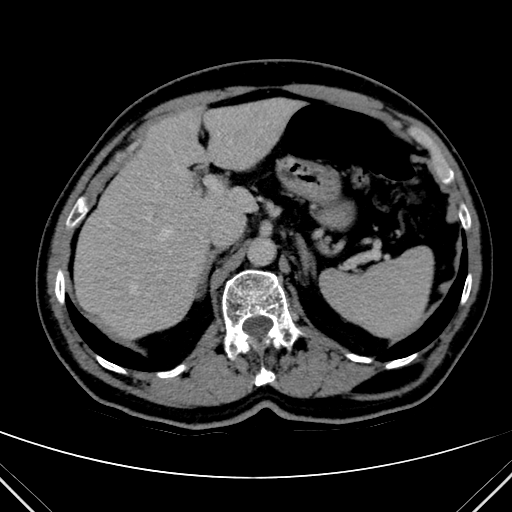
TECHNIQUE: Contrast-enhanced CT, axial slice, soft-tissue window (W 300, L 70), mean of 3 thin slices.
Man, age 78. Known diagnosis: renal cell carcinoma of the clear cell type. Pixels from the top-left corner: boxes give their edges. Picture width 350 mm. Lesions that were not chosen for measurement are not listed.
FINDINGS: A lesion in the right adrenal gland is seen (16 × 7 mm, about 25 HU); box (left=195, top=278, right=206, bottom=299).